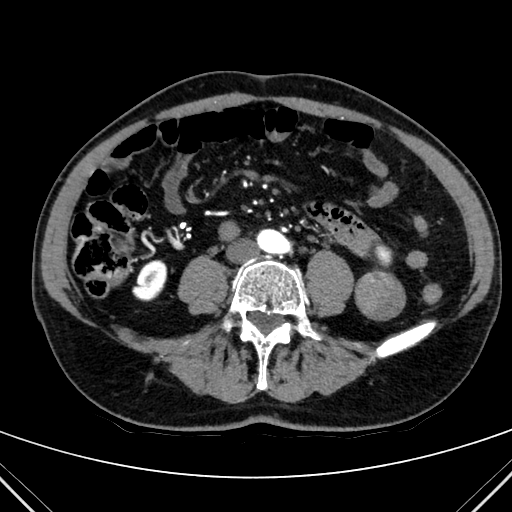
Picture 1: Arterial-phase CT, axial slice, soft-tissue window.
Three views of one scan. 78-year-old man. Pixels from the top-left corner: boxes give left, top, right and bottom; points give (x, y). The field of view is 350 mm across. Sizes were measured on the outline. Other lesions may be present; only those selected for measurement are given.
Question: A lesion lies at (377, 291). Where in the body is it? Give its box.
Answer: Tumor in the left kidney, 37 × 33 mm; <box>354 271 405 319</box>.
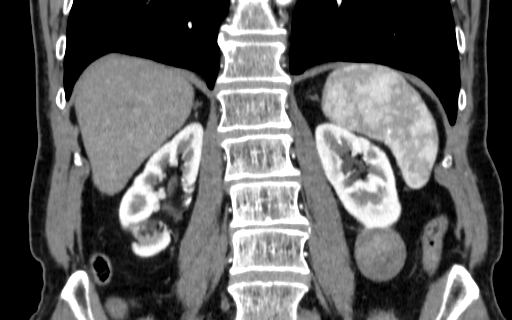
Picture 2: Coronal reformat of a contrast-enhanced CT (arterial phase), soft-tissue window.
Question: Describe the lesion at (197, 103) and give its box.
Answer: Edge of the right adrenal lesion, 6 × 4 mm; <box>193 102 200 108</box>.
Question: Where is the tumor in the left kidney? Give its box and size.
Answer: <box>355 226 405 281</box>, 39 mm in long axis.
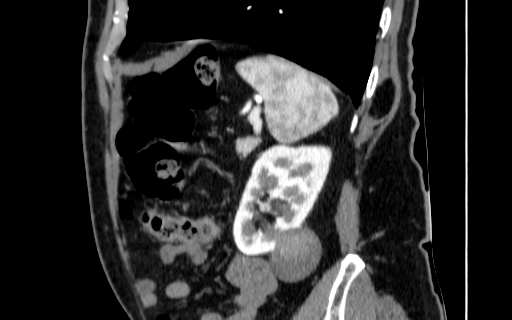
Picture 3: Arterial-phase CT, sagittal reformat, soft-tissue window (W 350, L 50).
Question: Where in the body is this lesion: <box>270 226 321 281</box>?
Answer: Tumor in the left kidney, 41 × 32 mm.
Whole tumor in the left kidney: 37 × 33 mm across and 38 mm from top to bottom; volume about 24 mL. Pathologic stage pT1b, which fits its size.
Pathology of the tumor in the left kidney: clear cell renal cell carcinoma.